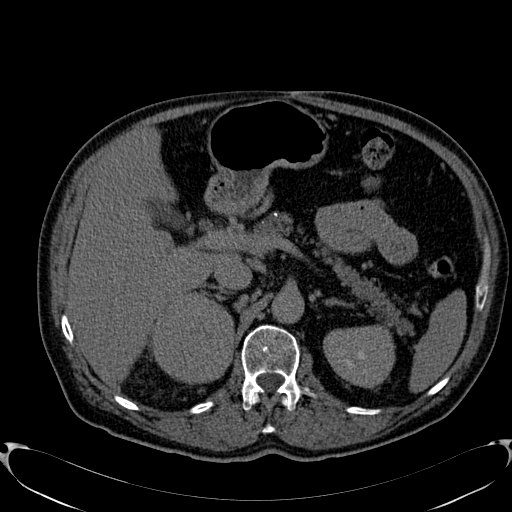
Axial slice of a delayed-phase CT, soft-tissue window, mean of 3 thin slices.
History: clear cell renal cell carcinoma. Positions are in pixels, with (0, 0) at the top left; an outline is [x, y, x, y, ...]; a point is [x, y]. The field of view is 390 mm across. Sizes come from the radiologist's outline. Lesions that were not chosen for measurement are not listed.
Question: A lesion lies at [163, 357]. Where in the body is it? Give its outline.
Answer: Outer part of the mass in the right kidney (no. 1), 2.2 × 1.1 cm; outline [157, 344, 161, 344, 164, 346, 171, 358, 172, 364, 169, 370, 165, 370, 160, 367, 153, 353, 153, 348].
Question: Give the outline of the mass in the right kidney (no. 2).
Answer: Outline [186, 295, 199, 295, 216, 302, 232, 322, 234, 342, 230, 362, 223, 374, 209, 381, 189, 382, 178, 379, 174, 374, 171, 355, 156, 338, 156, 327, 165, 307], 6.8 × 5.7 cm.